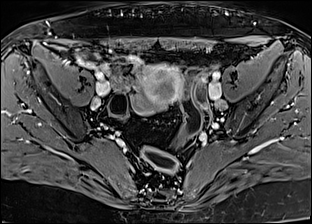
Picture 1: Axial slice of a post-contrast fat-suppressed T1-weighted MRI.
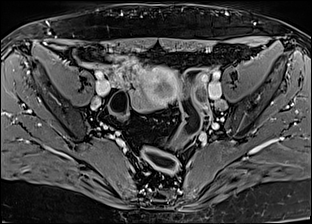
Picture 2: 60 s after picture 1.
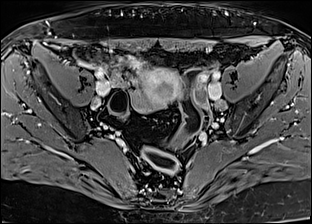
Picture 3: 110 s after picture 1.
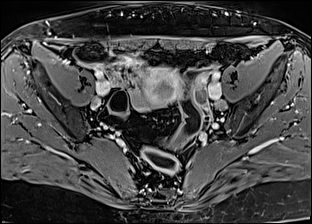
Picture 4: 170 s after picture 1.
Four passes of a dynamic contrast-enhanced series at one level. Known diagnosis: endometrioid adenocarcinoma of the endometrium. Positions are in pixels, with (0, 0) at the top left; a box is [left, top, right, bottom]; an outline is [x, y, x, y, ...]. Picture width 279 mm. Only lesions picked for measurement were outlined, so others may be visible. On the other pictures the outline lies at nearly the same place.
A right pelvic lymph node is seen (14 × 9 mm); outline [93, 95, 96, 95, 99, 98, 100, 103, 98, 109, 92, 110, 90, 108, 90, 105]. The outer part of the uterus is seen (38 × 35 mm); outline [154, 67, 173, 69, 177, 72, 180, 82, 179, 91, 176, 98, 171, 102, 160, 107, 148, 104, 142, 91, 144, 75, 149, 68]. A left pelvic lymph node is seen (10 mm in short axis); box [215, 100, 227, 110].